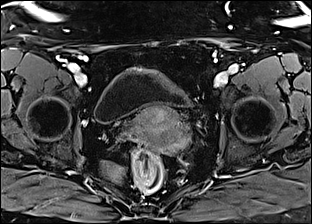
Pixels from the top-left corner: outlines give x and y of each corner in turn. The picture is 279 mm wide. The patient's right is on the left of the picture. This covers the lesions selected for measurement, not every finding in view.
The picture shows the outer part of the uterus, 3.5 × 2.9 cm; <outline>152 106 163 106 171 110 176 119 176 128 174 133 171 136 165 138 157 137 149 134 144 130 142 125 142 114 143 110</outline>.
Post-contrast fat-suppressed T1-weighted MRI, axial slice.